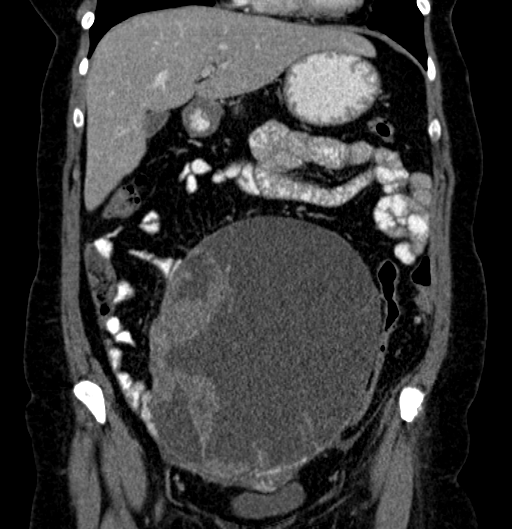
Contrast-enhanced CT (venous phase), coronal reformat, soft-tissue window (W 450, L 110).
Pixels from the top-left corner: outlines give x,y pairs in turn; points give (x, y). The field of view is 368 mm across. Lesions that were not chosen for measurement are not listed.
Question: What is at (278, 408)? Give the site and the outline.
Answer: Uterus (wall and tumor together), 20.3 × 16.5 cm; outline (265,216,287,217,313,224,336,234,336,236,346,242,368,270,376,293,380,320,371,371,360,400,335,438,312,460,302,465,300,474,272,492,213,485,205,482,192,468,166,460,157,447,155,440,151,437,140,404,148,399,148,394,153,392,148,360,149,332,157,310,160,308,160,301,172,271,203,240,202,238,210,236,213,231,223,230,221,227,230,227,239,221).
The tumor in the uterus proved to be endometrial carcinoma, endometrioid type.